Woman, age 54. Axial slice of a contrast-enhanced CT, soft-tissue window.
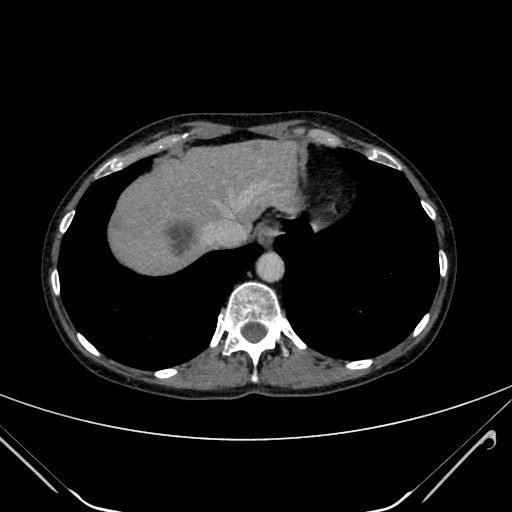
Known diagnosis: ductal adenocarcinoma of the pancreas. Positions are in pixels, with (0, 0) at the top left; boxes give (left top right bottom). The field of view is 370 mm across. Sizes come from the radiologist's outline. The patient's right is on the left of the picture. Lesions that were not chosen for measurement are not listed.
The picture shows a mass in the liver, 30 × 25 mm; box (163 216 198 255).